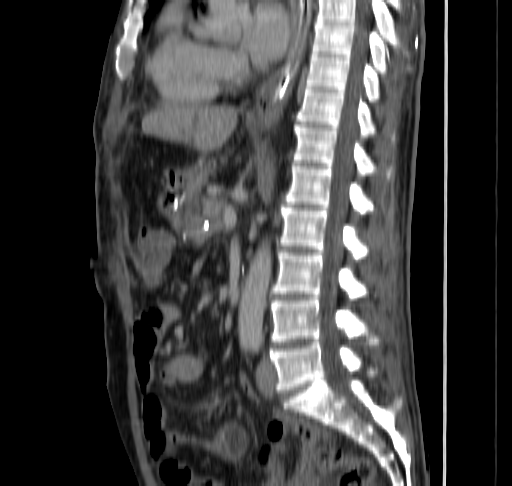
Sagittal reformat of a contrast-enhanced CT, soft-tissue window (W 450, L 110).
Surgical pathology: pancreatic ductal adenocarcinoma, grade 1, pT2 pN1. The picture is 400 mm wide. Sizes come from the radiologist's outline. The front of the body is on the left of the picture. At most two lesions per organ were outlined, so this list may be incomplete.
- Edge of the mass in the liver: 5 × 2 mm
- Pancreatic mass: 31 × 23 mm, about 110 HU